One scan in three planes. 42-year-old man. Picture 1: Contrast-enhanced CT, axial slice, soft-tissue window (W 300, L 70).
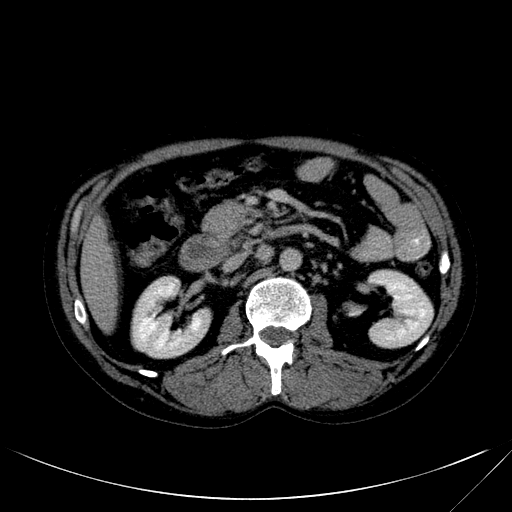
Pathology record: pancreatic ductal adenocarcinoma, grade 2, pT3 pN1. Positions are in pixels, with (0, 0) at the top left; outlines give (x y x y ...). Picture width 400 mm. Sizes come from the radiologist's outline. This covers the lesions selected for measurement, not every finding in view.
Measured lesion: Retroperitoneal lymph node (no. 1): 19 × 16 mm; outline (263 243 273 245 275 249 272 262 266 265 260 265 257 262 257 250 258 247).
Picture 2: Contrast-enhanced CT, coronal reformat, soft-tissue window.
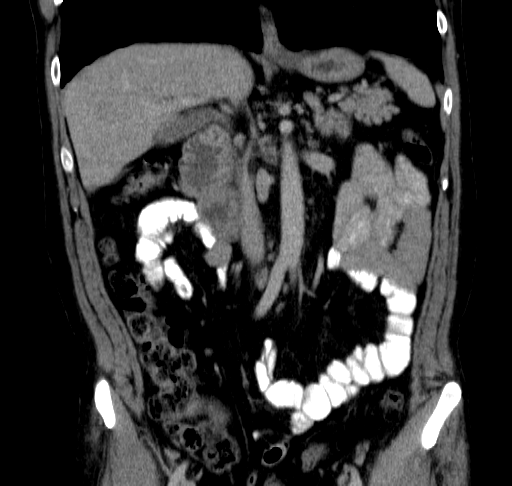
Retroperitoneal lymph node (no. 1): 16 mm in short axis; outline (255 169 264 169 275 179 268 188 268 196 266 199 260 199 258 197 259 194 256 190 257 174).
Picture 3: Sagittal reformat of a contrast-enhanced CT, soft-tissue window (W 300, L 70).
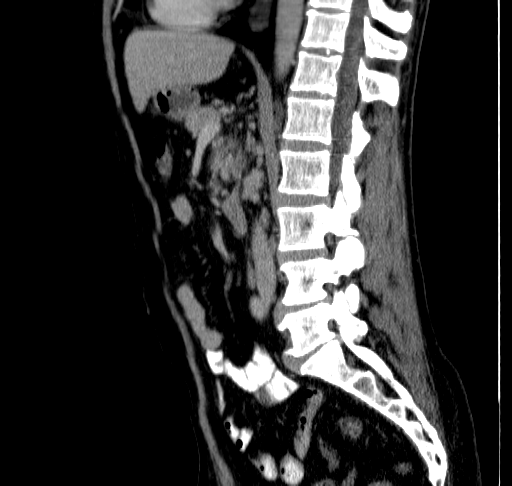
A pancreatic head mass is seen (17 mm in long axis); outline (227 142 239 142 241 149 236 153 220 152). A retroperitoneal lymph node (no. 1) is seen (18 mm in short axis); outline (251 169 261 169 265 179 258 189 258 195 261 198 260 199 251 199 241 195 244 183 243 179 248 174). The picture shows a retroperitoneal lymph node (no. 2), 8 mm in short axis; outline (263 207 267 208 269 214 267 220 269 221 268 227 264 230 259 221 261 209).
Over the whole scan the retroperitoneal lymph node (no. 1) measures 23 × 16 × 24 mm (long axis, short axis, height), about 3.0 mL.